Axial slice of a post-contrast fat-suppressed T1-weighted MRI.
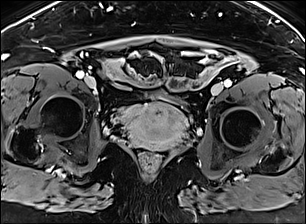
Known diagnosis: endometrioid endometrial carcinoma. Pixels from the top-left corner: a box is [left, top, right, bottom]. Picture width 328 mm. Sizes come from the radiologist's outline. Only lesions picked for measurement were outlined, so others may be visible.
FINDINGS: The picture shows the outer part of the tumor in the uterus, 29 × 28 mm; box [144, 104, 169, 129].